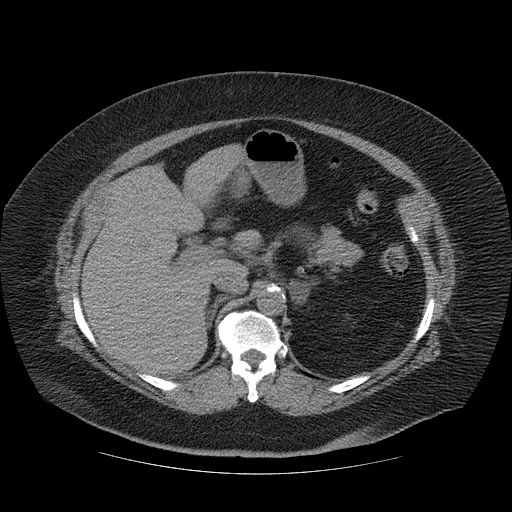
CT, axial slice, soft-tissue window (W 400, L 40).
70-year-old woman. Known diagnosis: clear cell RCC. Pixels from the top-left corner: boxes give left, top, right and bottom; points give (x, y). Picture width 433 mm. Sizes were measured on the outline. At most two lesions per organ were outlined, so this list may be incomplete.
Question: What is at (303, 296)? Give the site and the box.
Answer: Left adrenal lesion, 2.1 × 1.9 cm, averaging 0 HU; <box>289 280 310 304</box>.